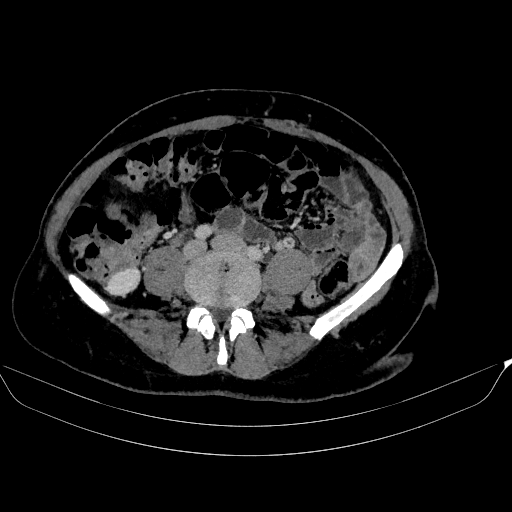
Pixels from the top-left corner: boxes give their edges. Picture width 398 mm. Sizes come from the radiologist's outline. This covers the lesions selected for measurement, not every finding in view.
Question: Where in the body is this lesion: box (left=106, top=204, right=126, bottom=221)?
Answer: Outer part of the right renal mass, 1.9 cm in long axis.
Axial slice of a contrast-enhanced CT (venous phase), soft-tissue window (W 300, L 70).